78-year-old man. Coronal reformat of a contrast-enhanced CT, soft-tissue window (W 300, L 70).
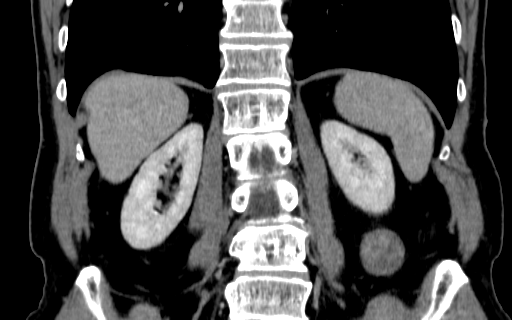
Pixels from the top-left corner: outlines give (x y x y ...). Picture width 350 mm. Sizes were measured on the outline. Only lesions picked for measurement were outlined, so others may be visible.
FINDINGS: A tumor in the left kidney is seen (34 × 32 mm, averaging 50 HU); outline (376 228 385 228 394 231 403 243 404 255 401 265 391 274 371 274 361 261 360 246 363 235).
IMPRESSION: The tumor in the left kidney proved to be clear cell RCC.